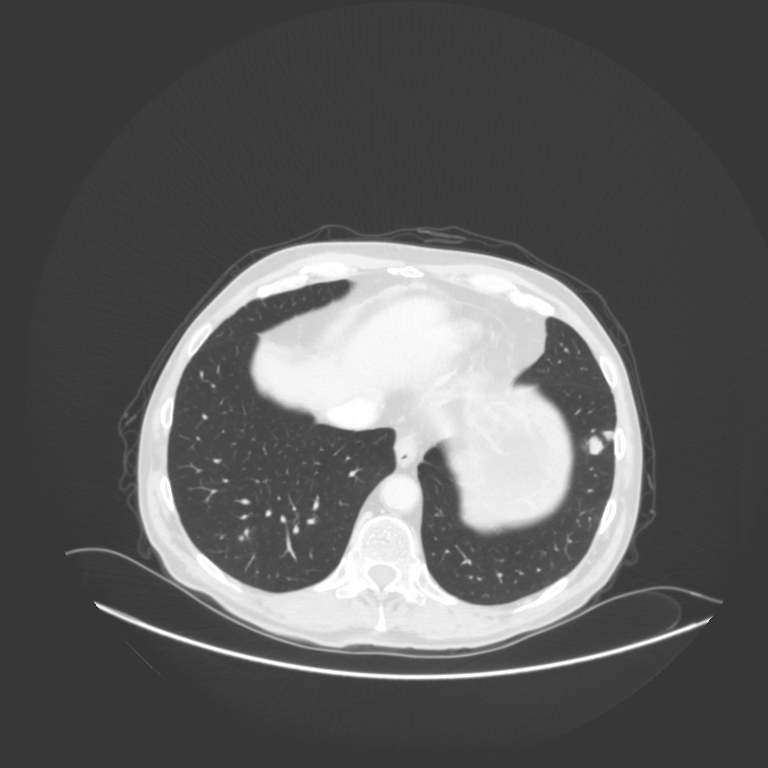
Picture 1: CT, axial slice through the chest, lung window (W 1500, L −600).
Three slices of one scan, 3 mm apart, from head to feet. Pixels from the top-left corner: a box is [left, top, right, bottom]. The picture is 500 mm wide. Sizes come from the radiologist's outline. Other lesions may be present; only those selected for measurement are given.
- Lesion in the left lung (no. 1): 12 × 9 mm; box [589, 437, 602, 454]
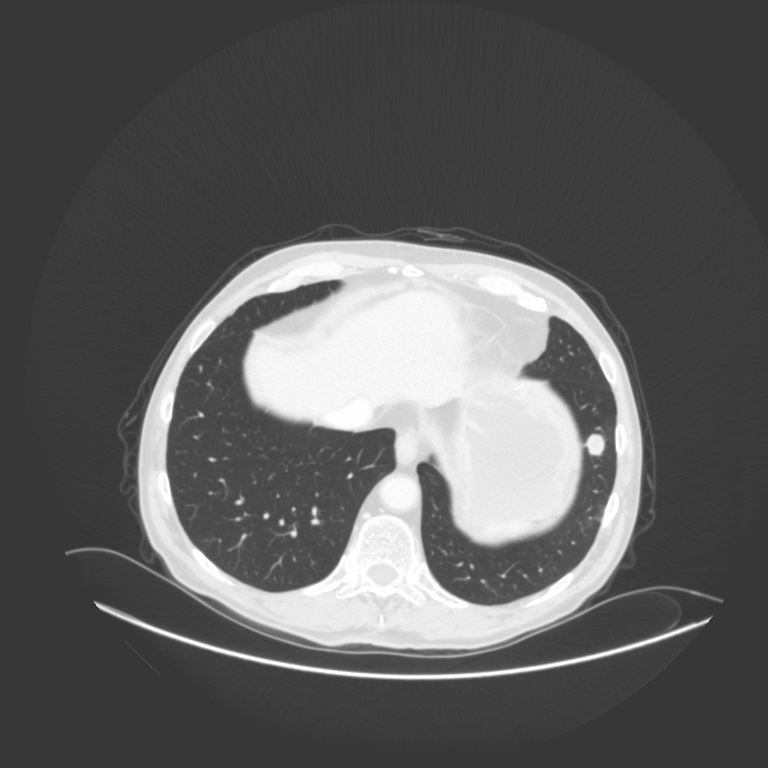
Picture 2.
- Lesion in the left lung (no. 1): 14 × 12 mm; box [587, 434, 604, 454]
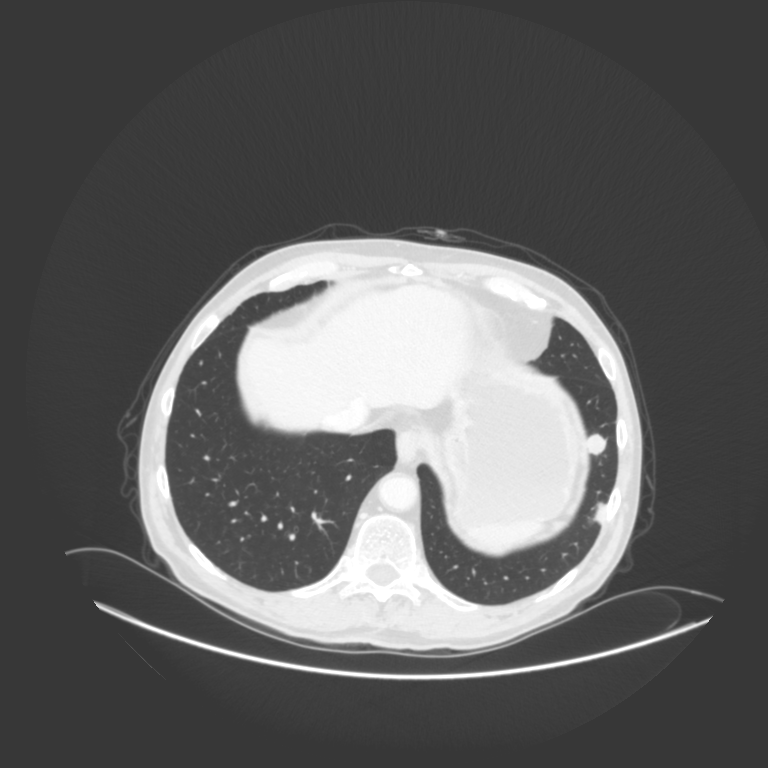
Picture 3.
- Lesion in the left lung (no. 1): 13 × 12 mm; box [588, 435, 605, 454]
- Lesion in the left lung (no. 2): 12 × 6 mm; box [596, 504, 605, 521]